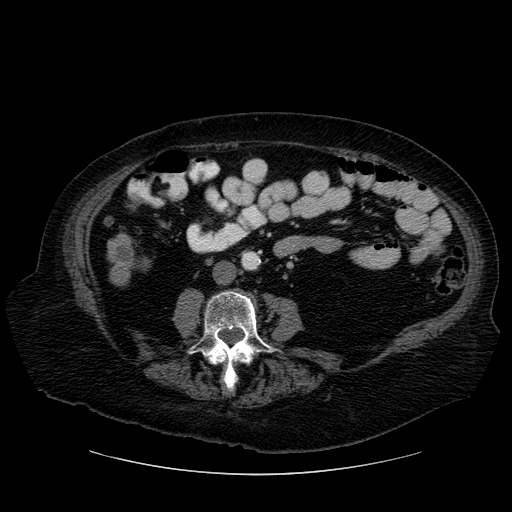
Picture 1: Contrast-enhanced CT, axial slice, soft-tissue window (W 450, L 110).
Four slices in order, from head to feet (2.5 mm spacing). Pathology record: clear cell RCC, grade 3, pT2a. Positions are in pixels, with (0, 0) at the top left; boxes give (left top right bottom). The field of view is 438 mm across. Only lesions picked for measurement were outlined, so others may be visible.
[{"finding": "tumor in the right kidney", "details": "45 × 38 mm, averaging 55 HU", "box": "(107 234 150 286)"}]
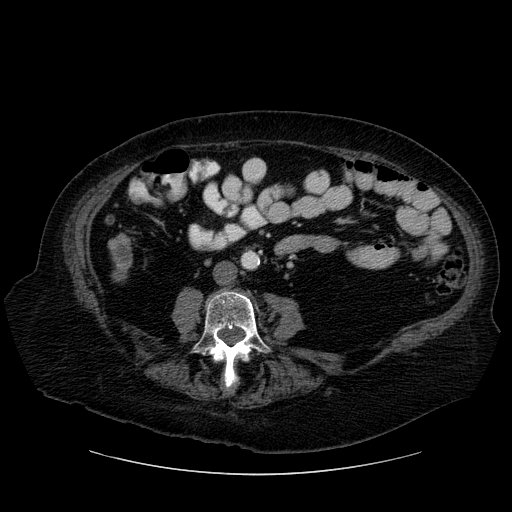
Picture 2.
[{"finding": "edge of the tumor in the right kidney", "details": "43 × 21 mm", "box": "(108 233 132 282)"}]
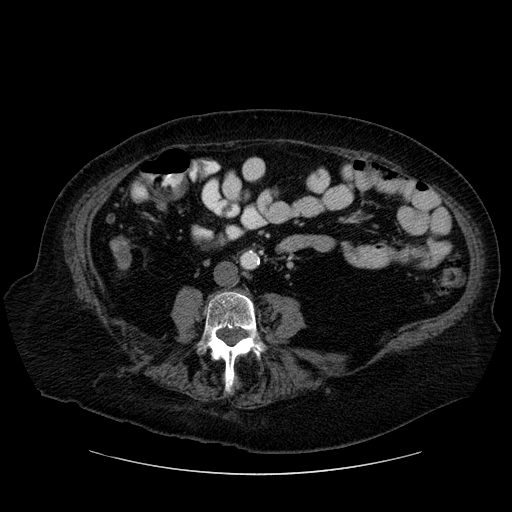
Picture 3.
[{"finding": "edge of the tumor in the right kidney", "details": "30 × 16 mm", "box": "(109 236 131 269)"}]
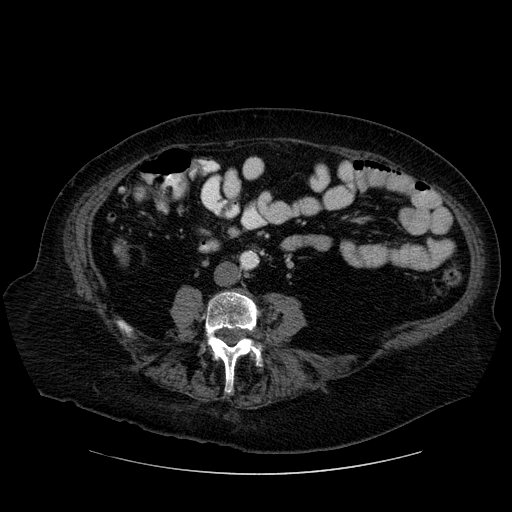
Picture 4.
[{"finding": "outer part of the tumor in the right kidney", "details": "24 × 12 mm", "box": "(112 240 129 266)"}]